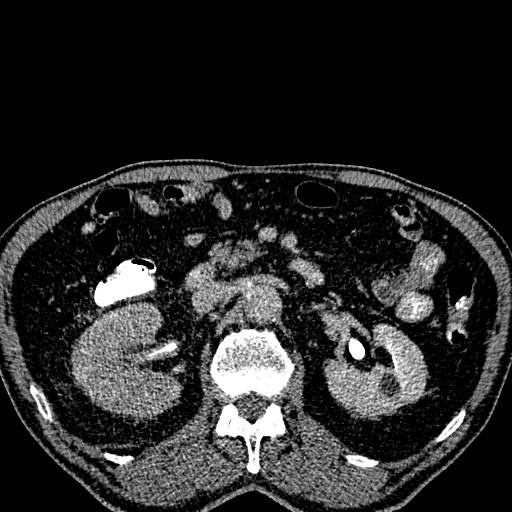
Picture 1: Contrast-enhanced CT (delayed phase), axial slice, soft-tissue window (W 300, L 70).
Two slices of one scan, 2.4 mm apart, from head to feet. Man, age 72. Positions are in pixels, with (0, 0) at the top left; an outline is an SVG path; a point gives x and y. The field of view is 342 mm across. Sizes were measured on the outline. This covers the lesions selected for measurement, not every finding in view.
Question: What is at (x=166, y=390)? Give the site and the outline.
Answer: Region outlined for the tumor in the right kidney, 78 × 77 mm, averaging 75 HU; outline M150 304L159 308L162 323L153 342L132 350L124 361L131 369L176 378L180 384L179 396L175 403L159 413L123 416L99 406L80 387L73 372V354L85 331L106 313L123 306Z.
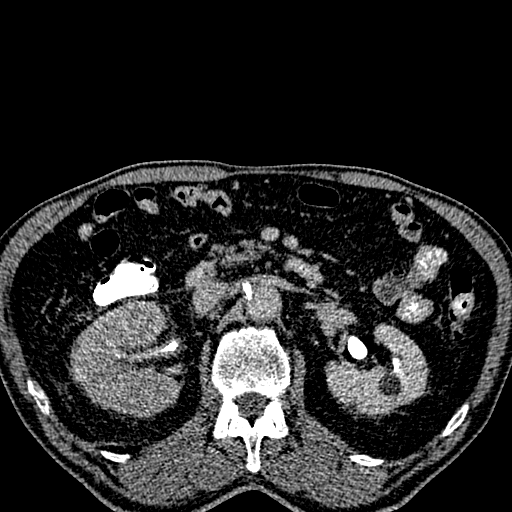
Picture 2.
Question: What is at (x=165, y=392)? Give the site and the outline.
Answer: Region outlined for the tumor in the right kidney, 78 mm in long axis, averaging 80 HU; outline M149 302L161 309L164 327L156 340L126 356L123 365L129 369L153 370L176 380L179 394L171 404L158 412L125 415L102 407L84 393L72 373L71 355L82 333L107 311L128 303Z.
Tissue diagnosis of the tumor in the right kidney: clear cell RCC.